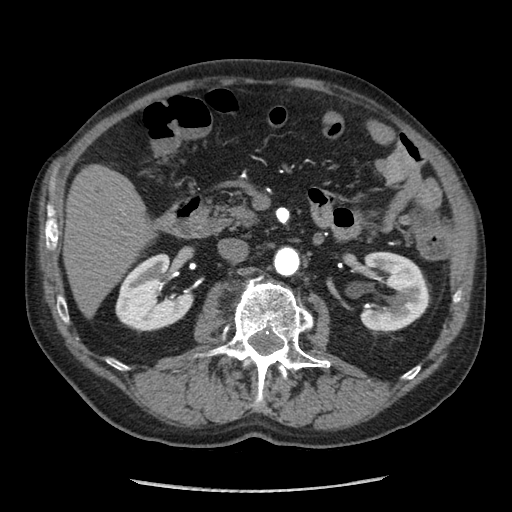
Picture 1: Arterial-phase CT, axial slice, soft-tissue window (W 400, L 40).
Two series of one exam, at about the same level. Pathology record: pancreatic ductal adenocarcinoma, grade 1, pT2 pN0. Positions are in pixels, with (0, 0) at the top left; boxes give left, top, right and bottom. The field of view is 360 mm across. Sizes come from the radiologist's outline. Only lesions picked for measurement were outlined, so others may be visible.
[{"finding": "mass in the pancreas", "details": "2.1 cm in long axis, mean 25 HU", "box": "<box>231 206 257 227</box>"}]
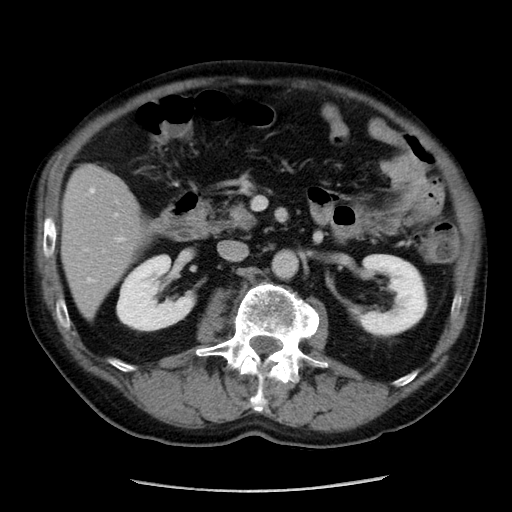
Picture 2: Axial slice of a venous-phase CT, soft-tissue window (W 360, L 60).
[{"finding": "mass in the pancreas", "details": "2.1 × 1.6 cm, averaging 55 HU", "box": "<box>230 204 256 229</box>"}]
The mass in the pancreas measures 25 HU on picture 1 (arterial phase) and 55 HU on picture 2 (venous phase).